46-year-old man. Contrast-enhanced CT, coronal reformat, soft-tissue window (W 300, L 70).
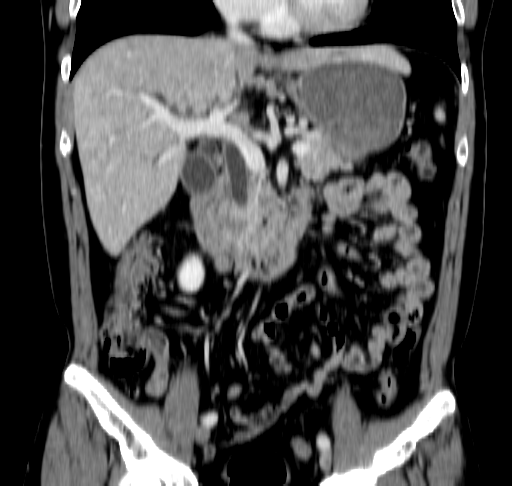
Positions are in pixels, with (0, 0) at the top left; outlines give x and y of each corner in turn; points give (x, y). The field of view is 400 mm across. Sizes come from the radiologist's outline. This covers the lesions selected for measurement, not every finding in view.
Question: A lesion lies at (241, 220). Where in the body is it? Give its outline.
Answer: Tumor in the pancreas, 21 mm in long axis, about 80 HU; <outline>226 217 248 218 249 225 245 231 244 235 241 236 232 235 230 231 226 229 223 222 224 218</outline>.